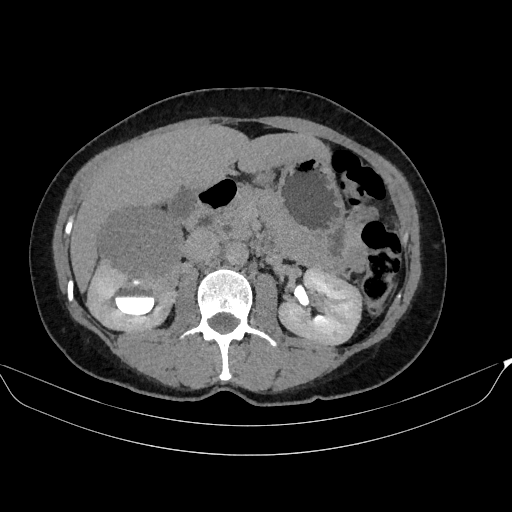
TECHNIQUE: Axial slice of a contrast-enhanced CT (delayed phase), soft-tissue window (W 350, L 50).
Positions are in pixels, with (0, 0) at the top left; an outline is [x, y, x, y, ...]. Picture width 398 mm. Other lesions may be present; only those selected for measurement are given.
FINDINGS: The picture shows a tumor in the right kidney, 6.7 cm in long axis, mean 45 HU; outline [142, 204, 170, 213, 178, 223, 182, 239, 181, 253, 176, 267, 167, 277, 150, 282, 130, 279, 103, 261, 98, 245, 99, 230, 107, 215, 121, 206].
IMPRESSION: Tissue diagnosis of the tumor in the right kidney: clear cell renal cell carcinoma.